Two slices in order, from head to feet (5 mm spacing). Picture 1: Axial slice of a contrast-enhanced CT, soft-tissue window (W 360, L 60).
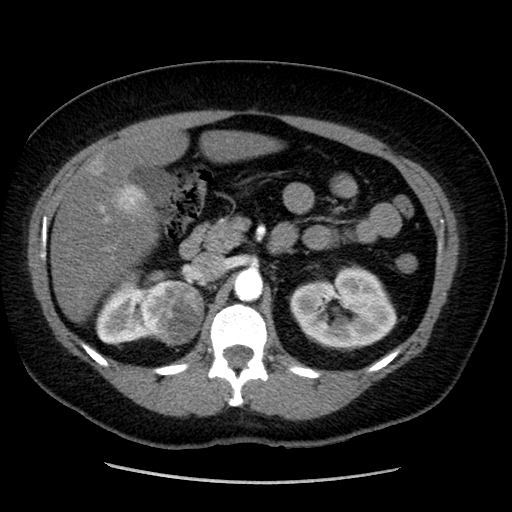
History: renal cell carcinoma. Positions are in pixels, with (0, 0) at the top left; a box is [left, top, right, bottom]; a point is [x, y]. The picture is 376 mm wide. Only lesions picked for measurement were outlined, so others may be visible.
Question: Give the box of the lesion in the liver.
Answer: Box [116, 185, 145, 213], 23 × 21 mm.
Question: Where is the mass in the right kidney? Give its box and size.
Answer: Box [143, 281, 204, 344], 48 mm in long axis.
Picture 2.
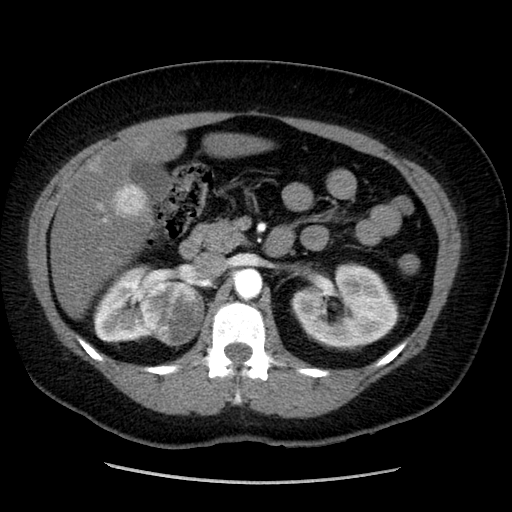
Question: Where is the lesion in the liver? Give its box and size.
Answer: Box [113, 185, 147, 217], 26 × 24 mm.
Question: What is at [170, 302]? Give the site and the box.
Answer: Mass in the right kidney, 48 mm in long axis; box [140, 281, 204, 344].